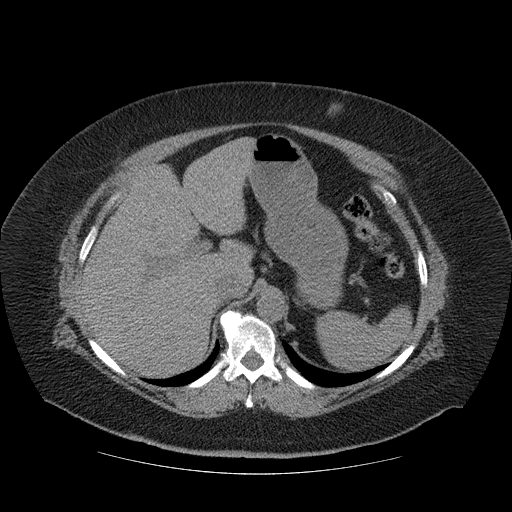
Picture 1: Axial slice of a CT, soft-tissue window (W 400, L 40).
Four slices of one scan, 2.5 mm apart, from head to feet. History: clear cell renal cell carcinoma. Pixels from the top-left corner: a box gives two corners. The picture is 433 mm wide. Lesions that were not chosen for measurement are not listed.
- Edge of the lesion in the left adrenal gland: 9 mm in long axis; box x1=292 y1=297 x2=299 y2=304
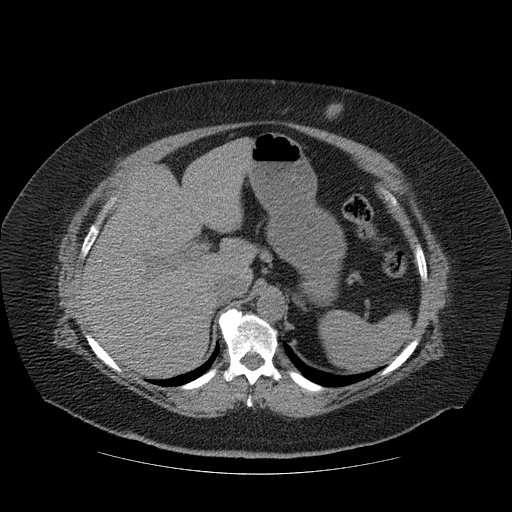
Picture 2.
- Edge of the lesion in the left adrenal gland: 13 × 8 mm; box x1=292 y1=294 x2=303 y2=305
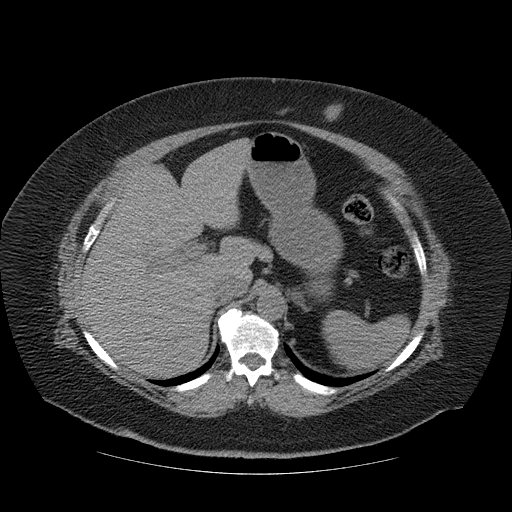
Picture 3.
- Lesion in the left adrenal gland: 16 × 12 mm, averaging −5 HU; box x1=288 y1=289 x2=304 y2=305
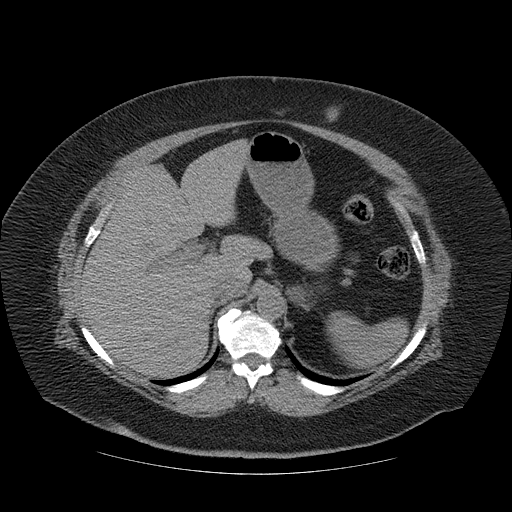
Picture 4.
- Lesion in the left adrenal gland: 22 × 16 mm, about 0 HU; box x1=285 y1=286 x2=307 y2=306